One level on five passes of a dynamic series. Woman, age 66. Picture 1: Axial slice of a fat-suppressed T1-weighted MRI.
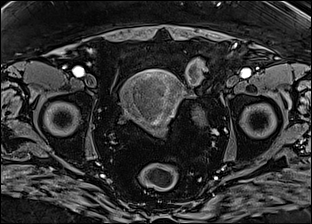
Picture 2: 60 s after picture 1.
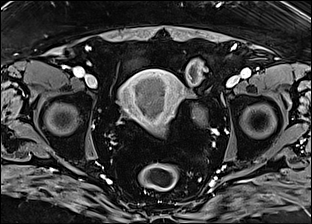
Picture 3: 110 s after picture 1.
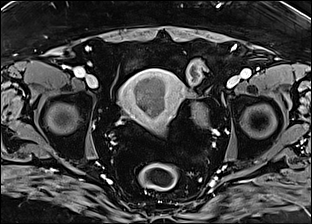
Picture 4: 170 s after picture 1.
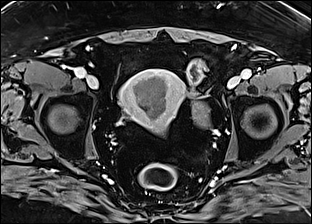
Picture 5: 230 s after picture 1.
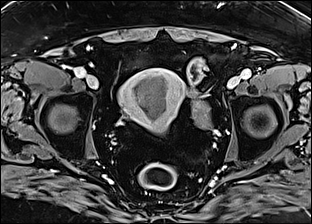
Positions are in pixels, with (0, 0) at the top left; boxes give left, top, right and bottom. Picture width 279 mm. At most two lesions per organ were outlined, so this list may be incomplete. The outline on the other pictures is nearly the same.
FINDINGS: The picture shows the uterus with the tumor inside it, 6.2 cm in long axis; <box>117 68 185 134</box>.
Signal of the uterus with the tumor inside it, relative to picture 1: 1.5× on picture 2, 1.5× on picture 3, 1.6× on picture 4 and 1.5× on picture 5.
IMPRESSION: Tissue diagnosis of the tumor in the uterus: endometrioid adenocarcinoma of the endometrium.